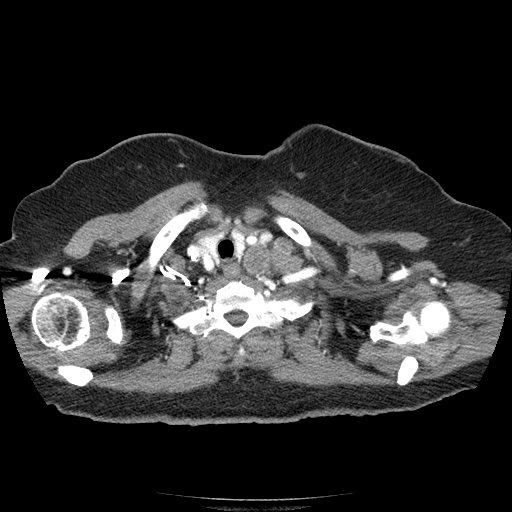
Picture 1: Axial slice of a CT, soft-tissue window (W 400, L 40).
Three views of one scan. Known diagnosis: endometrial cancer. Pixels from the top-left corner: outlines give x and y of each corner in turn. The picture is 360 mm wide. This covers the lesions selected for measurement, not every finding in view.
FINDINGS:
1. The picture shows a left cervical lymph node (no. 1), 21 × 20 mm; <outline>255 245 260 245 266 249 270 255 271 264 266 271 260 273 251 273 247 272 245 268 244 257 245 253</outline>.
2. A left cervical lymph node (no. 2) is seen (20 × 14 mm); <outline>277 237 283 237 291 243 292 247 291 253 287 259 277 264 274 264 272 257 272 249</outline>.
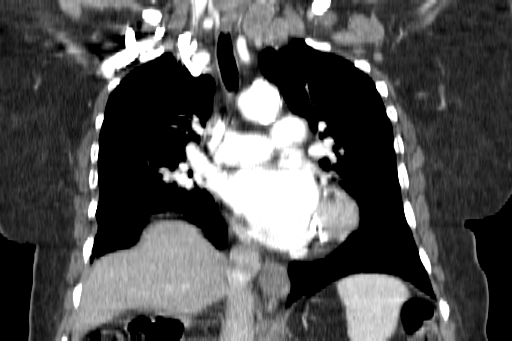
Picture 2: Coronal reformat of a CT, soft-tissue window (W 400, L 40).
FINDINGS:
1. Left cervical lymph node (no. 1): 20 mm in short axis; <outline>251 4 269 4 275 9 275 16 272 19 270 27 265 34 250 38 243 30 244 15 249 10</outline>.
2. Left cervical lymph node (no. 2): 22 × 13 mm; <outline>273 18 284 18 283 23 288 26 284 41 279 45 266 45 265 40 271 34</outline>.
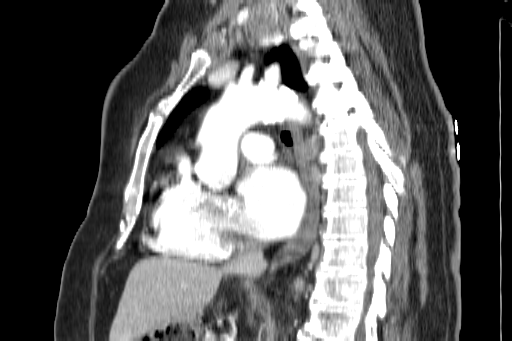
Picture 3: Sagittal reformat of a CT, soft-tissue window.
FINDINGS: A left cervical lymph node (no. 1) is seen (21 mm in short axis); <outline>254 4 272 4 274 15 273 34 261 35 258 38 250 38 246 30 245 22 249 16</outline>.
In three dimensions the left cervical lymph node (no. 1) is 22 × 20 × 25 mm (long axis, short axis, height), with a volume near 5.9 mL.